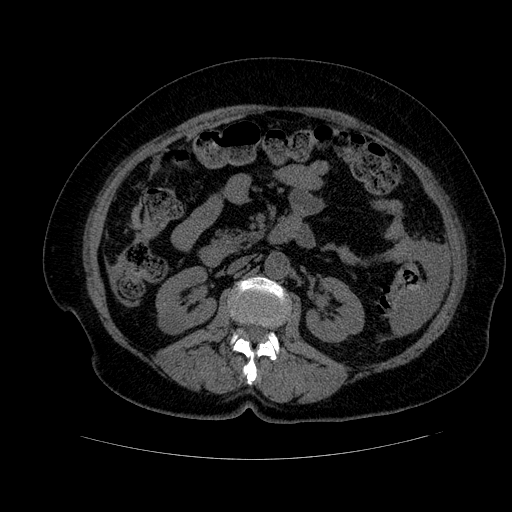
Picture 1: Axial slice of a CT without IV contrast, soft-tissue window.
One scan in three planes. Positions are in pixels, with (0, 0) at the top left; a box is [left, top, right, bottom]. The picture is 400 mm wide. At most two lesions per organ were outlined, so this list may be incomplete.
FINDINGS: The picture shows the outlined region in the right kidney, box [157, 306, 185, 333].
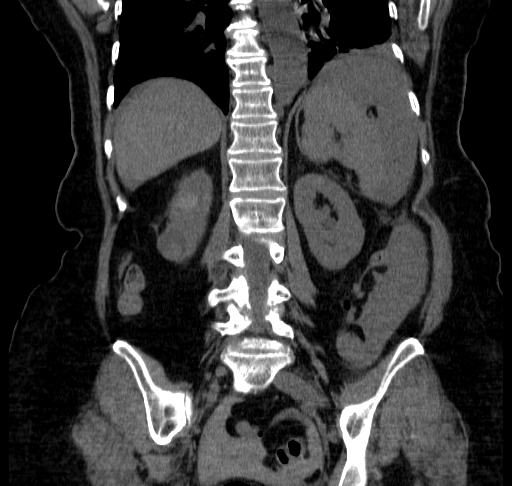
Picture 2: Coronal reformat of a CT without IV contrast, soft-tissue window (W 400, L 90).
FINDINGS: The picture shows the outlined region in the right kidney, box [157, 235, 186, 253].
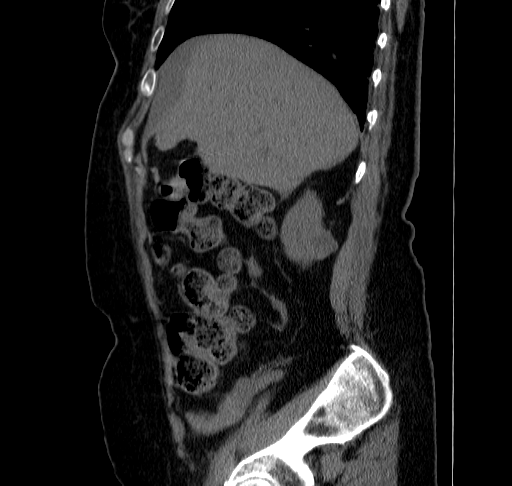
Picture 3: CT without IV contrast, sagittal reformat, soft-tissue window.
FINDINGS: Outlined region in the right kidney: box [309, 235, 335, 253].